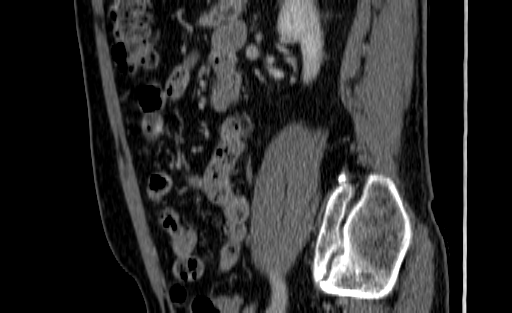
TECHNIQUE: CT, sagittal reformat, soft-tissue window.
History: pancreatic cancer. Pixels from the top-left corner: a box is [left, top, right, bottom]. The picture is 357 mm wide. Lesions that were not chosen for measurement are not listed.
FINDINGS: A part of the outlined region in the pancreas at the edge of the picture is seen; box [199, 0, 242, 28].